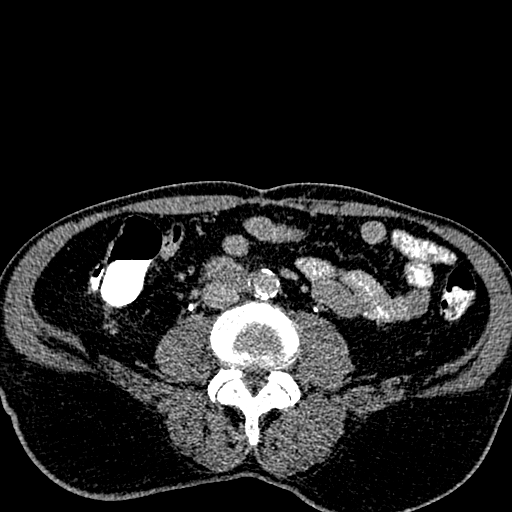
Picture 1: Axial slice of a contrast-enhanced CT (delayed phase), soft-tissue window (W 300, L 70).
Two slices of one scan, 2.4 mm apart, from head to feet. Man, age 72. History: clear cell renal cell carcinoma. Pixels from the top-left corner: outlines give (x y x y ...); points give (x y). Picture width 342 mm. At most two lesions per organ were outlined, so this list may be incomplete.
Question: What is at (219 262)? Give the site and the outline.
Answer: Para-aortic lymph node, 31 × 19 mm; outline (225 256 242 266 248 279 246 288 237 290 208 280 205 272 207 262 211 258).
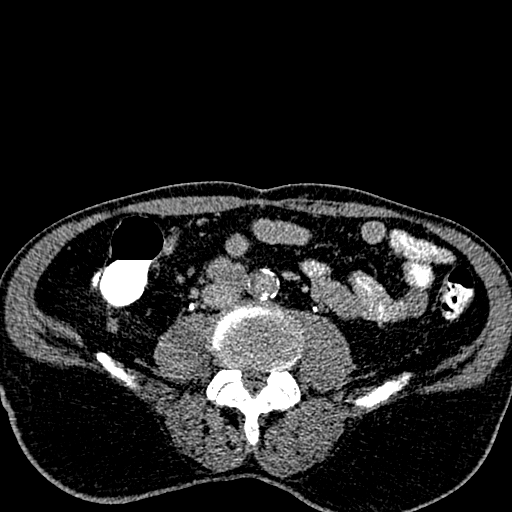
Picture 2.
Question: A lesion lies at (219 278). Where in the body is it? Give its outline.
Answer: Para-aortic lymph node, 30 × 19 mm; outline (218 257 229 258 244 267 246 272 247 283 246 286 240 290 236 290 223 283 217 283 211 281 206 274 207 263 212 259).